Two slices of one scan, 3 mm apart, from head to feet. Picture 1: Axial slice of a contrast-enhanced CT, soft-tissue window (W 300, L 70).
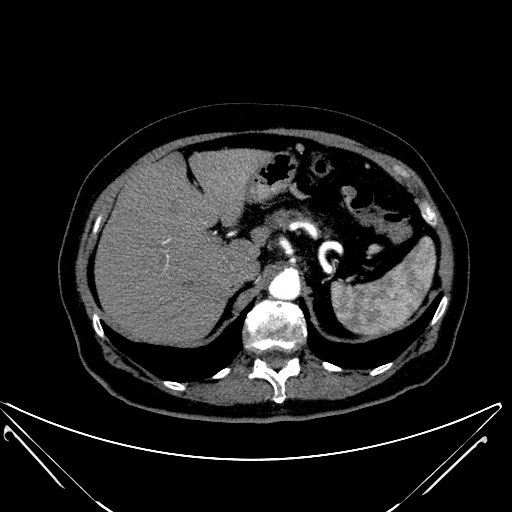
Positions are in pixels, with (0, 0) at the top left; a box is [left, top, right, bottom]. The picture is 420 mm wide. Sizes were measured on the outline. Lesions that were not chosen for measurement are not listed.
The picture shows the region outlined for the mass in the pancreas, box [265, 214, 275, 224].
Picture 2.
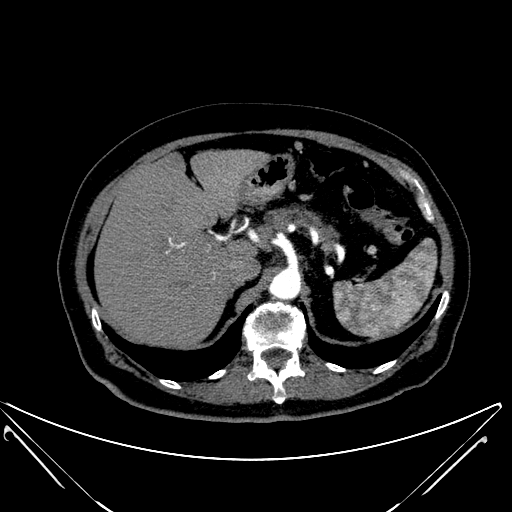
The picture shows the region outlined for the mass in the pancreas, box [263, 212, 275, 224].